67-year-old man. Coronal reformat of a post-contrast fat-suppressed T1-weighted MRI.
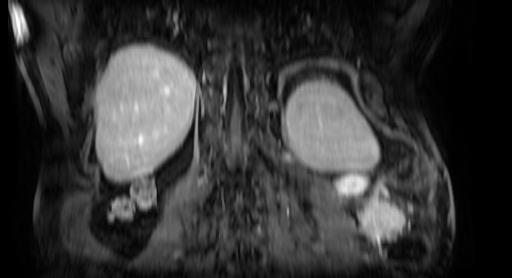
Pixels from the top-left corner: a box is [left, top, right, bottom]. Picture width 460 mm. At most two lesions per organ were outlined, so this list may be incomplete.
A mass in the posterior abdominal wall is seen (40 × 33 mm); box [361, 198, 404, 234].